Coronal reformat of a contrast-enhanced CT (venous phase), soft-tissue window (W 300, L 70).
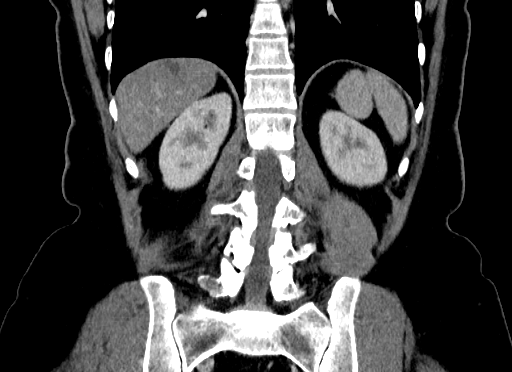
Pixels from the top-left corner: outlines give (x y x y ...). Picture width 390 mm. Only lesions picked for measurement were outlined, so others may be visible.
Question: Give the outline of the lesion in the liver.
Answer: Outline (162 59 169 59 172 62 176 63 177 65 183 69 178 72 179 74 170 74 169 73 168 68 160 66 156 63 159 62), 2.1 × 1.0 cm, about 25 HU.